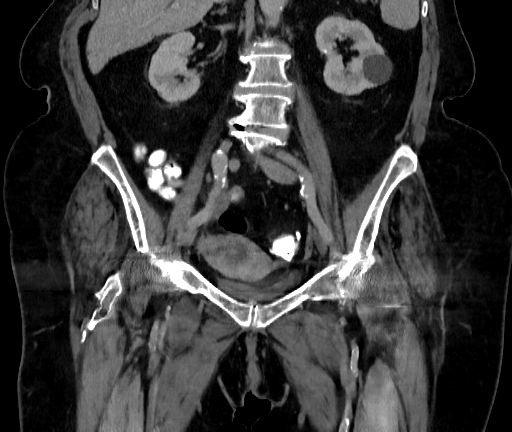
Coronal reformat of a contrast-enhanced CT (venous phase), soft-tissue window (W 400, L 90).
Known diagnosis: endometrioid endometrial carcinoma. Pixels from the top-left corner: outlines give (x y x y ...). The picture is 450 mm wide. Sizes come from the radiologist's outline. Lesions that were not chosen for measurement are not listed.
The uterus (wall and tumor together) is seen (74 mm in long axis, averaging 65 HU); outline (209 236 244 236 247 240 253 242 266 252 266 255 274 261 273 265 276 269 257 281 242 281 226 277 207 262 197 248 197 243).